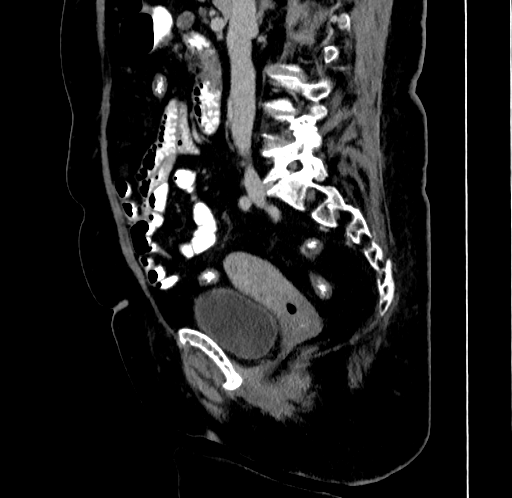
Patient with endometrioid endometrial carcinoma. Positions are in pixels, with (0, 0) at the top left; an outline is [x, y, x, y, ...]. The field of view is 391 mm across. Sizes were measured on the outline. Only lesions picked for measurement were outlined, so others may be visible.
[{"finding": "tumor-bearing uterus", "details": "9.3 × 4.0 cm", "outline": "[242, 252, 272, 263, 314, 307, 321, 322, 320, 332, 297, 343, 291, 349, 281, 349, 282, 326, 275, 313, 233, 285, 222, 266, 227, 254]"}]
Venous-phase CT, sagittal reformat, soft-tissue window (W 300, L 70).